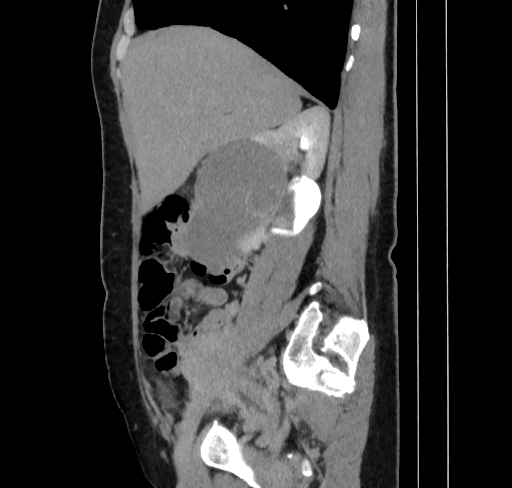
Sagittal reformat of a contrast-enhanced CT (delayed phase), soft-tissue window.
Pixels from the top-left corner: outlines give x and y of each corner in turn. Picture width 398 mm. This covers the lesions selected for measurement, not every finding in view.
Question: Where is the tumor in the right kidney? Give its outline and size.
Answer: <outline>250 136 275 148 284 159 283 192 258 229 239 244 241 252 236 260 224 266 200 263 181 251 184 227 194 203 200 168 216 145 234 137</outline>, 10.9 × 6.6 cm.
The tumor in the right kidney proved to be clear cell RCC.